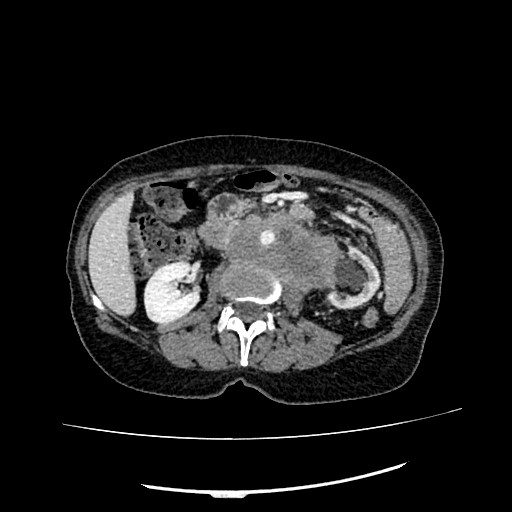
Axial slice of a contrast-enhanced CT, soft-tissue window (W 360, L 60).
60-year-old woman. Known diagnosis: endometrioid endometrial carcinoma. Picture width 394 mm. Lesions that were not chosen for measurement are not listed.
Measured lesion: A retroperitoneal mass is seen (90 mm in long axis).